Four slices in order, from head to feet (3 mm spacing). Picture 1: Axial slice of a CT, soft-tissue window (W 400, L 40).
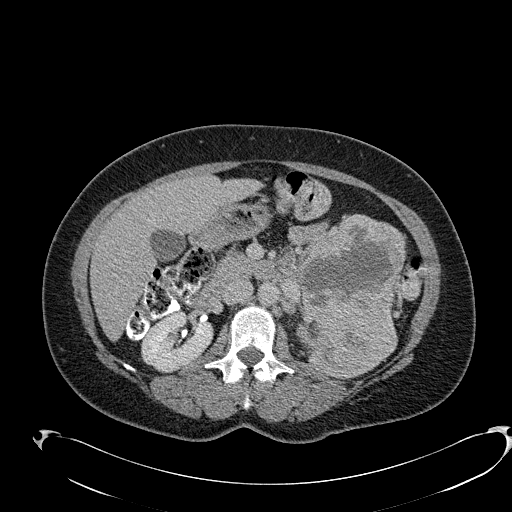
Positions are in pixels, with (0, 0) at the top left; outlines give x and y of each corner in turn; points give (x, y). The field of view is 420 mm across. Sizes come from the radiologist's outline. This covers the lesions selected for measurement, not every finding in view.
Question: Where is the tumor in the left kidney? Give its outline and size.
Answer: <outline>357 214 393 225 402 236 404 255 392 295 391 316 397 339 395 347 372 368 345 376 335 369 319 340 316 326 302 303 297 267 300 254 311 241 337 224 344 215</outline>, 134 × 84 mm, mean 65 HU.
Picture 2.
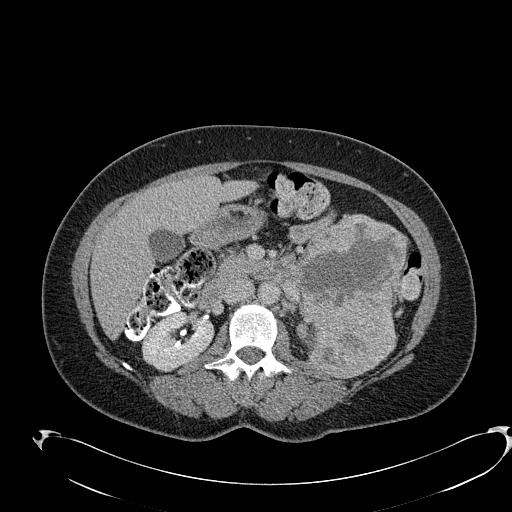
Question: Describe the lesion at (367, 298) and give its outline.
Answer: Tumor in the left kidney, 132 × 85 mm, mean 65 HU; <outline>357 214 391 225 403 233 406 239 406 250 392 289 390 312 396 336 395 346 375 366 359 373 346 374 334 366 320 345 315 325 302 303 296 266 299 256 316 233 337 224 344 216</outline>.
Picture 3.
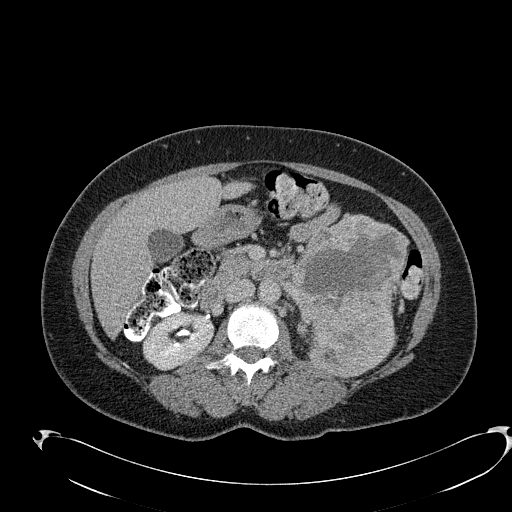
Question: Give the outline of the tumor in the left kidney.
Answer: <outline>347 214 359 214 398 230 405 237 406 249 401 269 391 290 390 312 395 333 395 345 378 364 366 370 350 373 338 367 319 345 314 324 301 306 293 271 298 257 315 231 335 224</outline>, 131 × 87 mm, averaging 65 HU.
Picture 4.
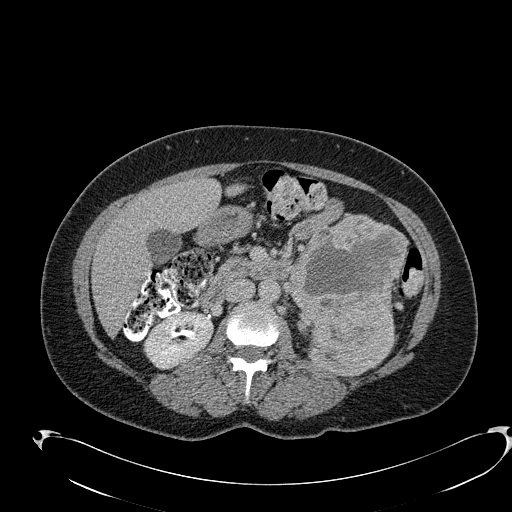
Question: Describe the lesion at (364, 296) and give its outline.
Answer: Tumor in the left kidney, 130 × 92 mm, averaging 65 HU; <outline>349 213 361 214 392 226 404 236 406 248 390 293 394 345 380 363 359 371 345 369 318 345 314 322 299 305 291 279 295 261 313 234 322 227 337 223</outline>.
Pathology of the tumor in the left kidney: clear cell renal cell carcinoma.